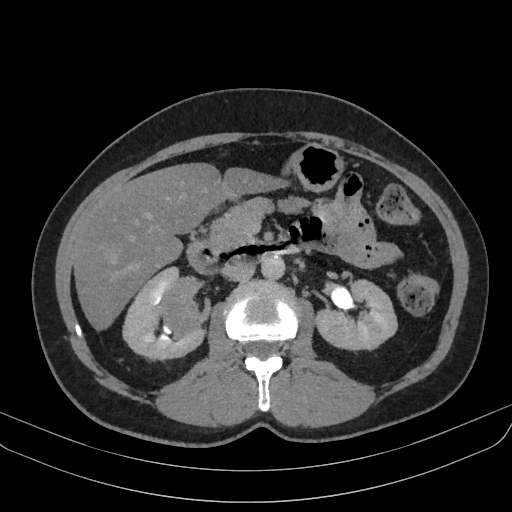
Picture 1: Axial slice of a delayed-phase CT, soft-tissue window.
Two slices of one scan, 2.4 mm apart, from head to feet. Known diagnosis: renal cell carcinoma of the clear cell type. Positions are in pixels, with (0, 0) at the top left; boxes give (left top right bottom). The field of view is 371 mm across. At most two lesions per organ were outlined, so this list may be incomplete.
Mass in the right kidney: 38 × 27 mm; box (160 281 197 333).
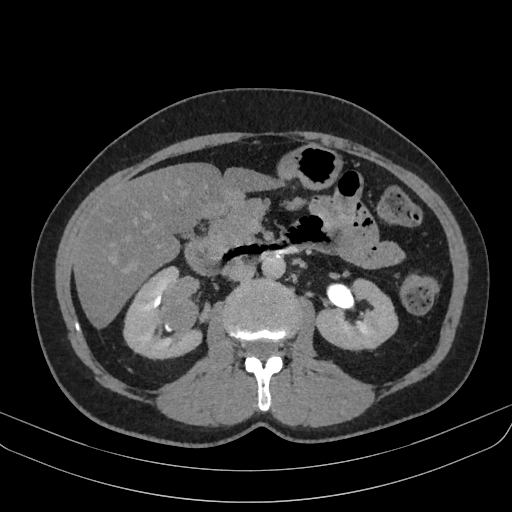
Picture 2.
The picture shows a mass in the right kidney, 35 × 25 mm; box (162 283 197 330).